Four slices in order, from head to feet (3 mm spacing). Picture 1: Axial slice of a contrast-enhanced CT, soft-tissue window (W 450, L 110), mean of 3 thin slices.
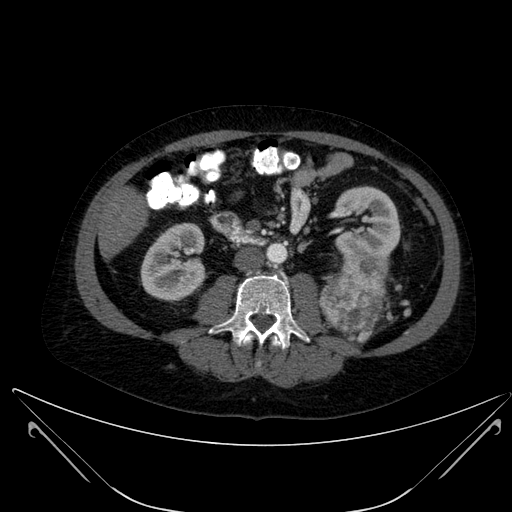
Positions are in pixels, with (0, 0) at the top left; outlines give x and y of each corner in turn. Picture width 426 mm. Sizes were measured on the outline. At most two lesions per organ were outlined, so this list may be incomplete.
Selected for measurement:
- Left renal mass: 71 × 51 mm; <outline>366 254 386 259 388 267 384 293 376 321 370 327 358 331 346 331 334 327 322 312 320 297 342 262 348 258</outline>
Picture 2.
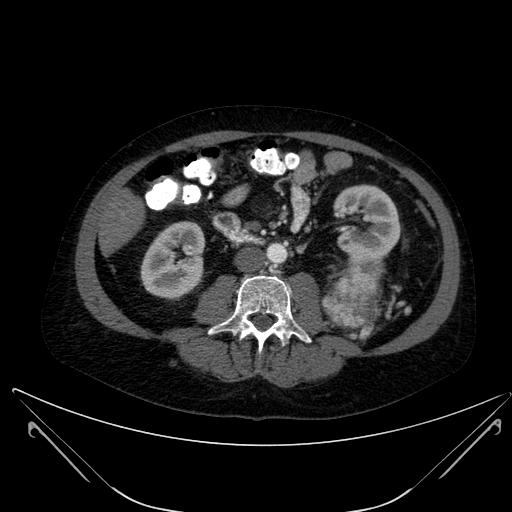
- Outer part of the left renal mass: 65 × 43 mm; <outline>364 259 380 260 383 269 379 282 379 301 374 317 363 326 355 328 334 323 325 313 322 300 348 264</outline>
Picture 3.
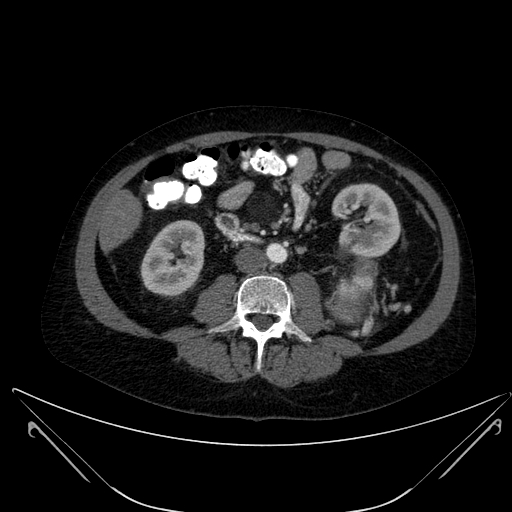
- Edge of the left renal mass: 58 × 32 mm; <outline>359 261 373 261 377 271 360 319 352 323 336 320 327 309 327 299 336 284 351 274</outline>
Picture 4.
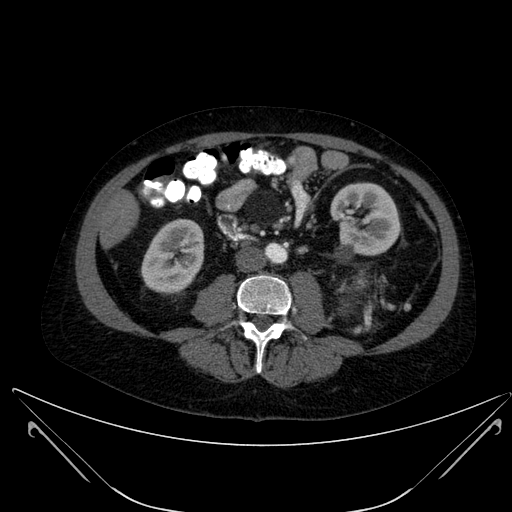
- Edge of the left renal mass: 39 mm in long axis; <outline>356 275 362 275 365 278 364 288 353 299 352 311 347 316 338 315 337 311 342 295</outline>
The left renal mass proved to be clear cell RCC.